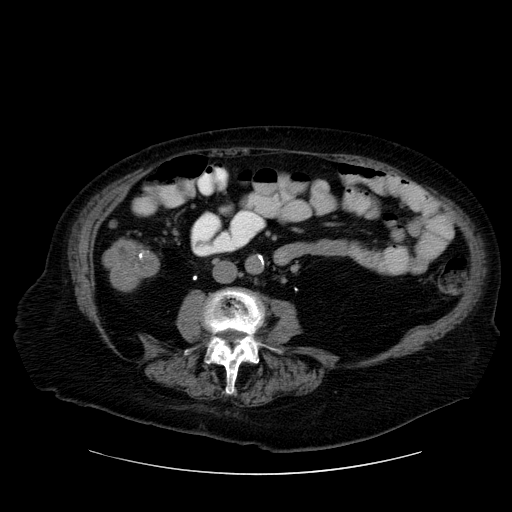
Picture 1: Axial slice of a contrast-enhanced CT (delayed phase), soft-tissue window (W 400, L 90).
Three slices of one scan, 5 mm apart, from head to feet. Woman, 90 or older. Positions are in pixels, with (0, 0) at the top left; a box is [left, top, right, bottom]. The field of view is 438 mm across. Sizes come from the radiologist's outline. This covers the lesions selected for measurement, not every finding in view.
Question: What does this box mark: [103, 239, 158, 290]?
Answer: Right renal mass, 49 × 44 mm, mean 70 HU.
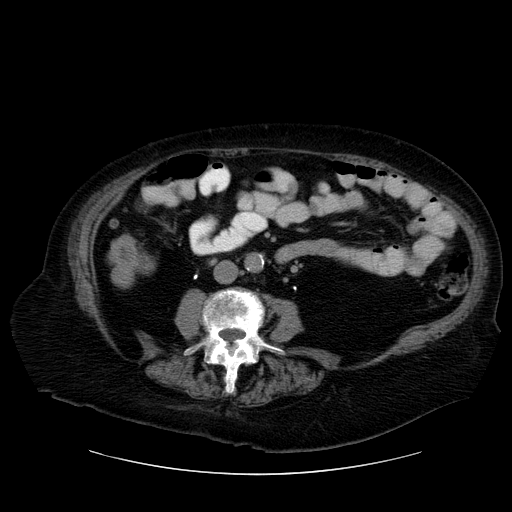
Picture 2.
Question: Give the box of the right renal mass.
Answer: Box [108, 235, 155, 287], 45 × 41 mm, mean 55 HU.
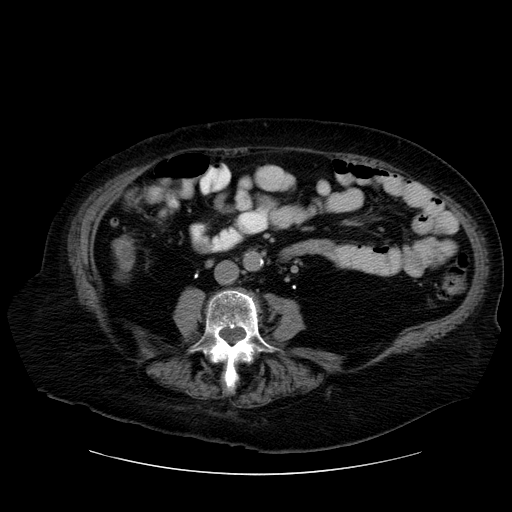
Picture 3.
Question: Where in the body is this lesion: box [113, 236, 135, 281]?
Answer: Edge of the right renal mass, 40 mm in long axis.
The right renal mass proved to be renal cell carcinoma of the clear cell type.